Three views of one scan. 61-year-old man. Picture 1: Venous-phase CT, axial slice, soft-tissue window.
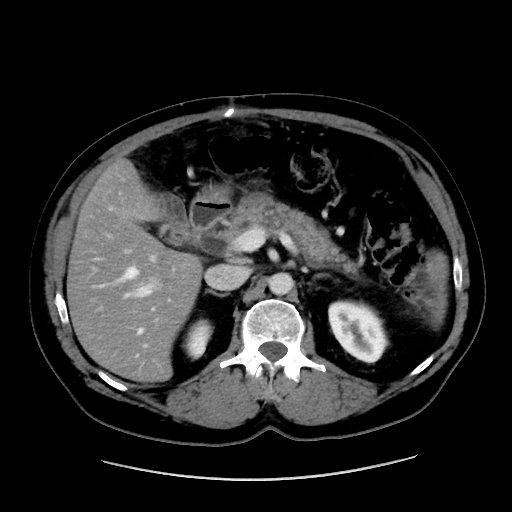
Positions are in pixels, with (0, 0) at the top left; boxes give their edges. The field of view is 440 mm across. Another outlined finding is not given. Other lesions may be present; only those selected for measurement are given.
A pancreatic lesion is seen (2.5 × 1.8 cm); box (left=200, top=236, right=227, bottom=257). The picture shows a peripancreatic lymph node, 0.8 cm in short axis; box (left=224, top=256, right=252, bottom=264).
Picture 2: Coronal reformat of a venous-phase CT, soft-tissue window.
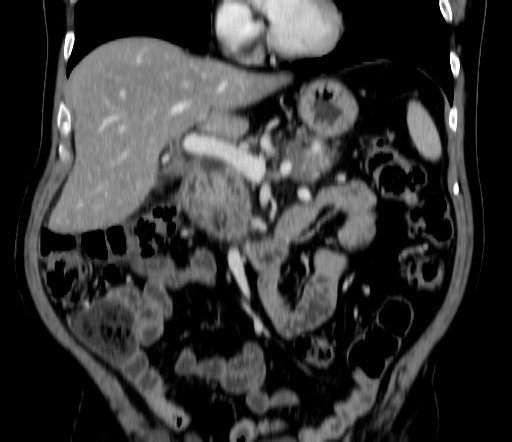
The picture shows a pancreatic lesion, 2.2 × 1.0 cm; box (left=200, top=163, right=224, bottom=173).
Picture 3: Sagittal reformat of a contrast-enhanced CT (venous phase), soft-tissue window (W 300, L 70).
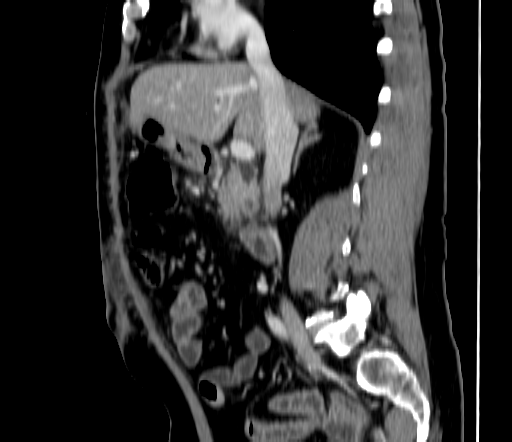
A pancreatic lesion is seen (1.9 × 1.5 cm); box (left=238, top=163, right=255, bottom=179).
Whole pancreatic lesion: 2.5 × 1.8 × 1.5 cm (long axis, short axis, height); volume about 2.9 mL.